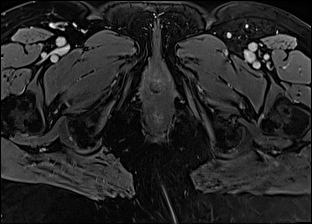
Axial slice of a post-contrast fat-suppressed T1-weighted MRI.
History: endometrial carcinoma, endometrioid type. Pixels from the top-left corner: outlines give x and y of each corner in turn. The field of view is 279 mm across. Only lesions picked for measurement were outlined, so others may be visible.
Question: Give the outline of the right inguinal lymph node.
Answer: <outline>52 22 56 26 64 28 65 30 62 30 52 28 49 26 49 23</outline>, 16 × 4 mm.